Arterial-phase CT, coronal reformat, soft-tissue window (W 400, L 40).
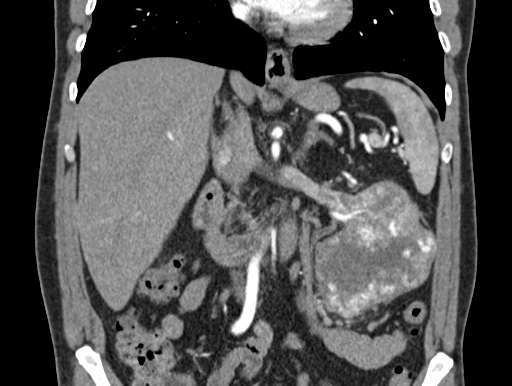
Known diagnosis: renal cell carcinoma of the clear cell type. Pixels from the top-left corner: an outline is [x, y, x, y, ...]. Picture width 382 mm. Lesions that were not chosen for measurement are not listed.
[{"finding": "outlined region in the left kidney", "details": "11.1 cm in long axis", "outline": "[377, 182, 398, 182, 417, 206, 421, 217, 419, 219, 423, 227, 428, 228, 432, 233, 438, 249, 431, 261, 425, 279, 419, 286, 389, 302, 391, 303, 384, 308, 385, 310, 364, 310, 364, 314, 356, 317, 342, 317, 333, 312, 323, 309, 316, 282, 317, 276, 313, 274, 317, 267, 314, 248, 326, 237, 343, 231, 348, 225, 346, 223, 348, 218, 357, 217, 347, 213, 349, 208, 346, 205, 352, 203, 357, 193]"}]